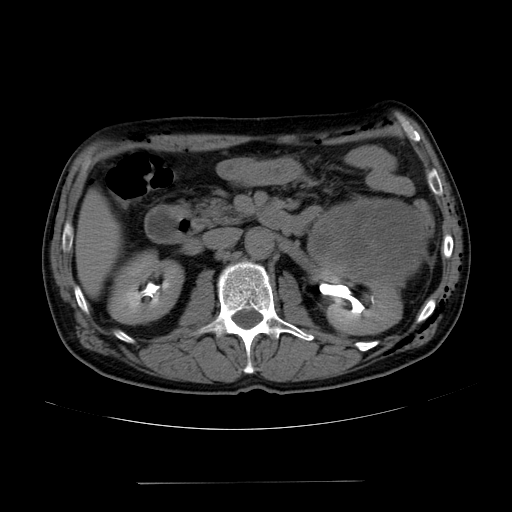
Picture 1: Axial slice of a contrast-enhanced CT, soft-tissue window.
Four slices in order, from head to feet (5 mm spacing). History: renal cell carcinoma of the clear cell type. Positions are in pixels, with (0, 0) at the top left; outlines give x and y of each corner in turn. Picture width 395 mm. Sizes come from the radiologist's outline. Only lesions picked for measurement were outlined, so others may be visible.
FINDINGS: A mass in the left kidney is seen (94 × 69 mm); <outline>364 198 392 198 413 207 423 219 426 232 424 259 413 274 396 283 374 285 340 277 318 265 307 251 306 244 314 221 331 207 343 202</outline>.
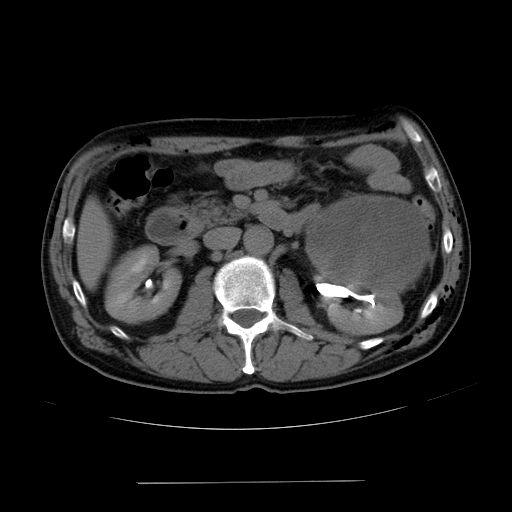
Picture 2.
FINDINGS: The picture shows a mass in the left kidney, 98 × 75 mm; <outline>375 193 394 195 411 203 424 217 430 242 428 261 419 279 411 286 400 290 376 290 338 281 321 272 307 253 305 236 310 219 329 203 344 197</outline>.
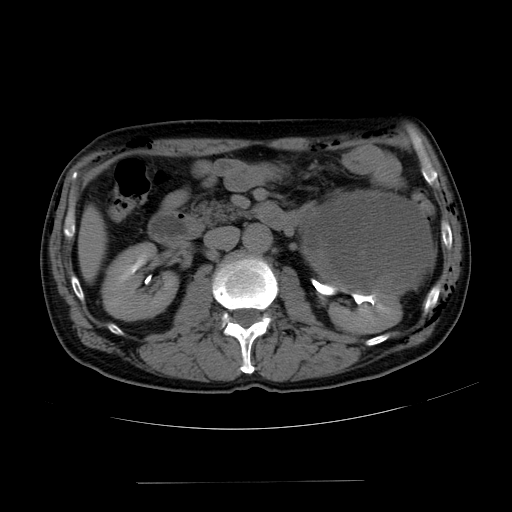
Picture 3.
FINDINGS: A mass in the left kidney is seen (106 × 82 mm); <outline>377 189 395 192 415 202 427 219 433 241 431 265 418 285 403 293 374 294 339 286 317 274 302 253 299 232 305 215 327 199 351 190</outline>.
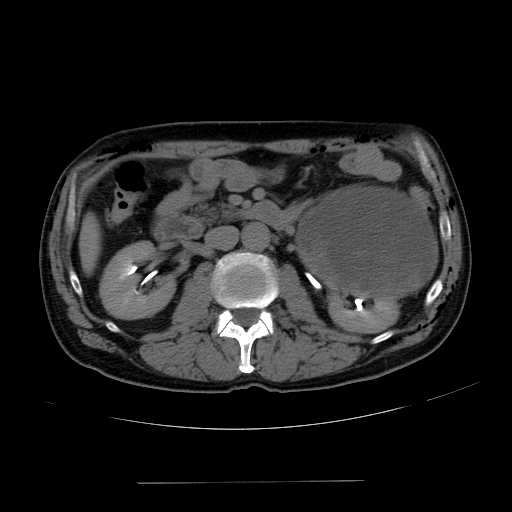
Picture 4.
FINDINGS: A mass in the left kidney is seen (112 mm in long axis); <outline>358 184 390 187 406 194 423 209 435 234 437 258 429 280 413 292 389 299 362 297 331 288 313 276 297 254 296 229 309 207 335 190</outline>.